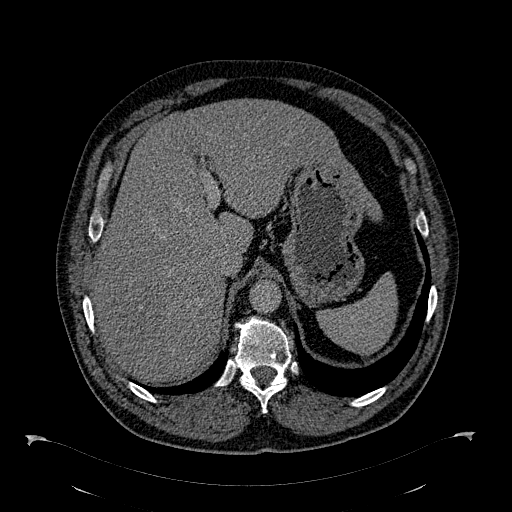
Picture 1: Contrast-enhanced CT, axial slice, soft-tissue window (W 450, L 110).
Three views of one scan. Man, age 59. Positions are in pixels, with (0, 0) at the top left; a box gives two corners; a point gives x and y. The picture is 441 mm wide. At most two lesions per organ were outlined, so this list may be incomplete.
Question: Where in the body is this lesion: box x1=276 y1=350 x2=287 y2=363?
Answer: Spinal lesion, 12 × 10 mm, mean 25 HU.
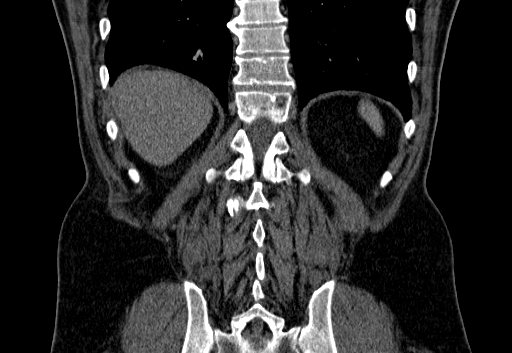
Picture 2: Contrast-enhanced CT, coronal reformat, soft-tissue window (W 450, L 110).
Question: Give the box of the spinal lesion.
Answer: Box x1=276 y1=95 x2=287 y2=108, 13 × 10 mm, about 25 HU.
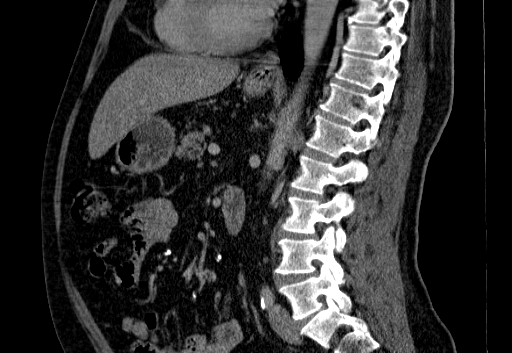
Picture 3: Contrast-enhanced CT, sagittal reformat, soft-tissue window (W 450, L 110).
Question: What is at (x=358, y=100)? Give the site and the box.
Answer: Spinal lesion, 15 × 11 mm, averaging 40 HU; box x1=350 y1=95 x2=363 y2=108.
In three dimensions the spinal lesion is 12 × 10 mm across and 12 mm from top to bottom, with a volume near 0.7 mL.